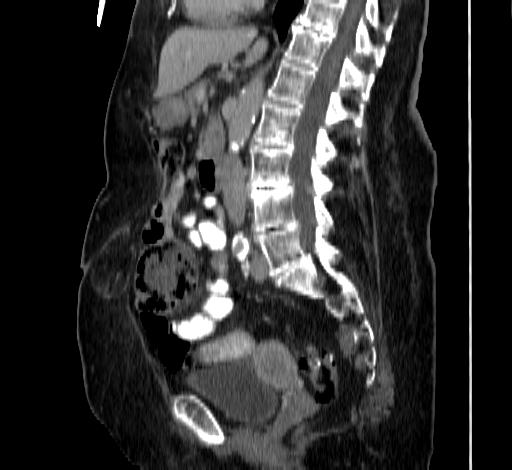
Sagittal reformat of a contrast-enhanced CT, soft-tissue window.
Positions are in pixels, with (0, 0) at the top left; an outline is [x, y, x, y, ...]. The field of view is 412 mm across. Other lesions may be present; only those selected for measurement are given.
The picture shows the uterus with the tumor inside it, 74 mm in long axis; outline [268, 339, 276, 339, 285, 344, 296, 362, 302, 381, 295, 386, 316, 400, 317, 408, 314, 412, 288, 428, 276, 428, 273, 424, 278, 417, 282, 392, 262, 383, 251, 364, 250, 356, 254, 348].
Tissue diagnosis of the tumor in the uterus: endometrial carcinoma, endometrioid type.